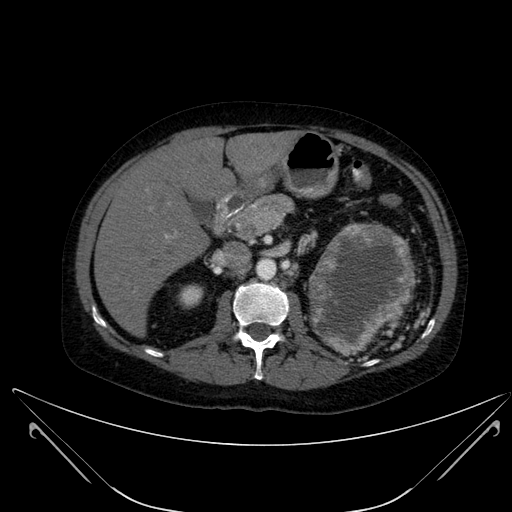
Picture 1: Contrast-enhanced CT, axial slice, soft-tissue window (W 450, L 110), mean of 3 thin slices.
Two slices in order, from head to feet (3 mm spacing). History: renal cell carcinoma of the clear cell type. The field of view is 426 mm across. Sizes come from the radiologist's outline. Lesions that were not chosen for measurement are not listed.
Measured lesion:
- Left renal mass: 113 mm in long axis
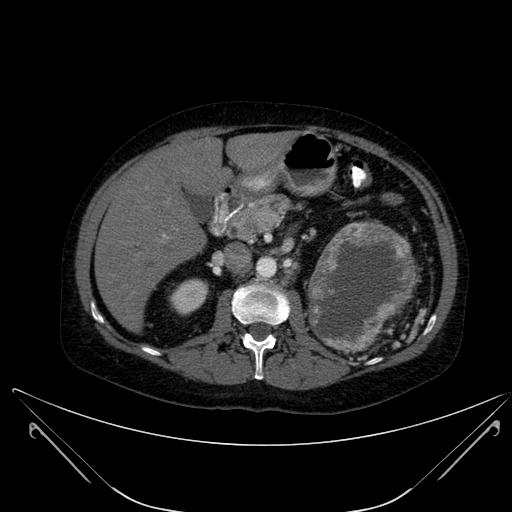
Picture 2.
- Left renal mass: 112 mm in long axis